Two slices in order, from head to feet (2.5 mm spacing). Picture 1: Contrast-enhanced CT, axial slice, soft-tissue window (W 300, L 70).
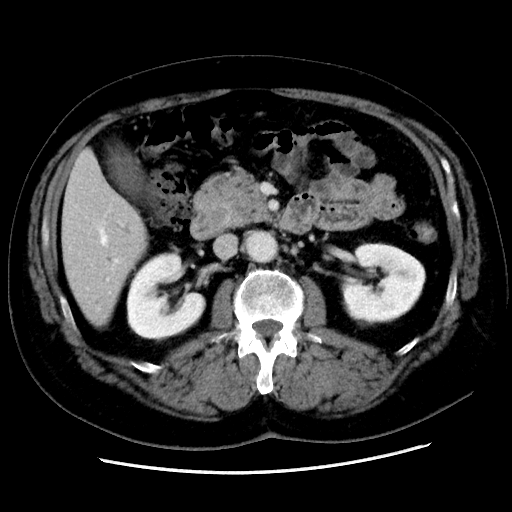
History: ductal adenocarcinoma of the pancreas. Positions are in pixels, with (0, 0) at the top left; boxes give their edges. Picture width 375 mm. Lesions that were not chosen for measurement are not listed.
FINDINGS: A tumor in the head of the pancreas is seen (14 × 11 mm, about 85 HU); box (left=212, top=207, right=227, bottom=222).
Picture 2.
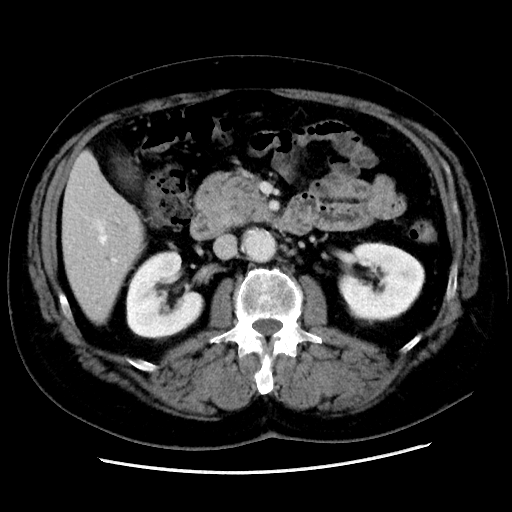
FINDINGS: Edge of the tumor in the head of the pancreas: 11 × 5 mm; box (left=212, top=208, right=226, bottom=216).